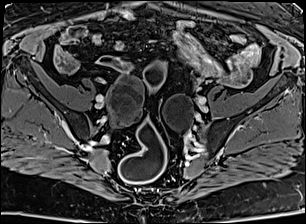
Picture 1: Axial slice of a post-contrast fat-suppressed T1-weighted MRI.
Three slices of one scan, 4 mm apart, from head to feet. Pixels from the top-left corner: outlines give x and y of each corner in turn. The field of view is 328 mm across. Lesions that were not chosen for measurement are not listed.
FINDINGS:
1. A lesion in the right ovary is seen (6.0 cm in long axis); <outline>119 74 126 74 136 77 142 85 141 114 135 123 116 128 111 124 107 109 107 91</outline>.
2. Outer part of the left ovarian lesion: 4.1 cm in long axis; <outline>179 94 189 97 193 108 193 114 190 124 187 129 183 131 172 128 165 122 163 116 163 109 166 100</outline>.
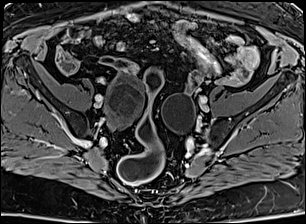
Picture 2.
FINDINGS:
1. A lesion in the right ovary is seen (6.8 × 4.3 cm); <outline>120 70 141 82 144 99 140 116 129 126 112 132 106 124 103 107 107 88</outline>.
2. Left ovarian lesion: 4.6 × 3.6 cm; <outline>179 92 189 95 194 106 194 121 189 132 186 134 178 133 167 127 161 114 161 107 165 98</outline>.
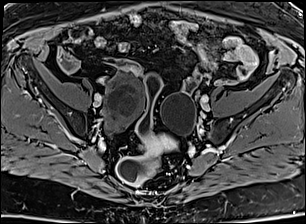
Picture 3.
FINDINGS:
1. A lesion in the right ovary is seen (7.4 × 4.4 cm); <outline>127 70 141 82 144 102 140 114 128 128 110 136 105 131 102 112 106 80 116 72</outline>.
2. Left ovarian lesion: 4.8 cm in long axis; <outline>176 92 182 92 189 95 195 106 196 117 194 126 191 132 186 135 181 135 168 127 163 123 160 114 160 107 163 100 167 96</outline>.